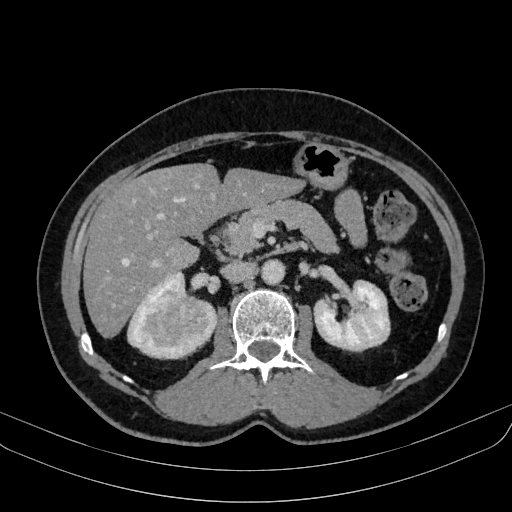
Venous-phase CT, axial slice, soft-tissue window.
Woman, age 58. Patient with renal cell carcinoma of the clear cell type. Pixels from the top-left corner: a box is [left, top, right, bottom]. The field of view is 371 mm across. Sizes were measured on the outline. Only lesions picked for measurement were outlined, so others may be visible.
Measured lesion: The picture shows a right renal mass, 29 × 25 mm; box [161, 299, 200, 332].